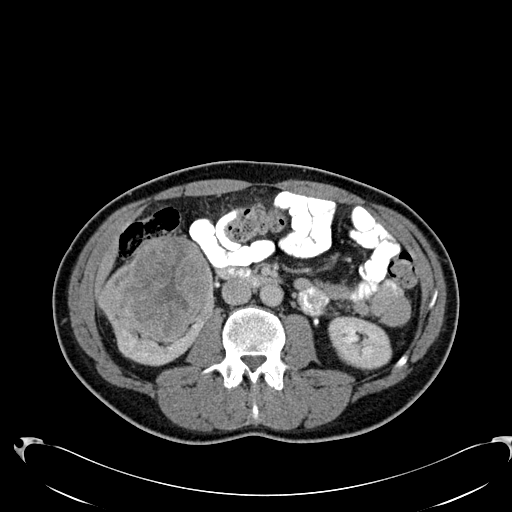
Contrast-enhanced CT (delayed phase), axial slice, soft-tissue window (W 350, L 50), mean of 3 thin slices.
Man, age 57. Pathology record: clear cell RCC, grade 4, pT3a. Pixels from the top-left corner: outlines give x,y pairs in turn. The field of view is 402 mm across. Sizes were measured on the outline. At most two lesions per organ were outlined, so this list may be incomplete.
Mass in the right kidney: 8.6 cm in long axis, averaging 60 HU; outline (180,237,197,246,210,274,209,296,201,316,180,336,164,342,145,336,116,320,111,309,111,294,142,247,160,238).